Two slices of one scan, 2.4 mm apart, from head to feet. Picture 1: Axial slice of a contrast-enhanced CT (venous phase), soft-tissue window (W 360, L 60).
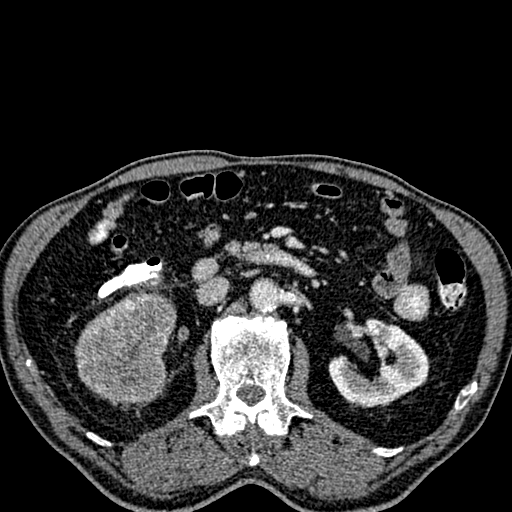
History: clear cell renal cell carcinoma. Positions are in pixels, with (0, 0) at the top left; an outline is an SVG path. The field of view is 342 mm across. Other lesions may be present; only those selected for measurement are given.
The picture shows the outlined region in the right kidney, 79 × 67 mm, mean 80 HU; outline M132 294H152L163 297L172 304L175 319L161 352L165 382L161 392L155 399L145 402H114L98 395L84 383L76 362L78 342L85 328L101 312Z.
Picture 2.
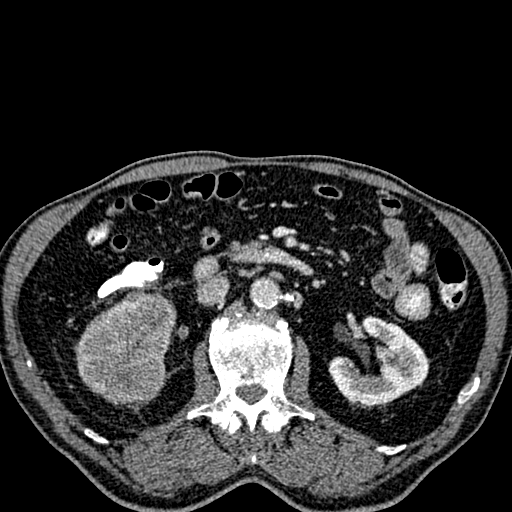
The picture shows the outlined region in the right kidney, 80 × 65 mm, averaging 80 HU; outline M131 294L162 297L173 305L175 318L163 356L164 378L159 391L148 401L130 404L116 403L96 394L84 383L77 368L76 352L83 331L98 315Z.